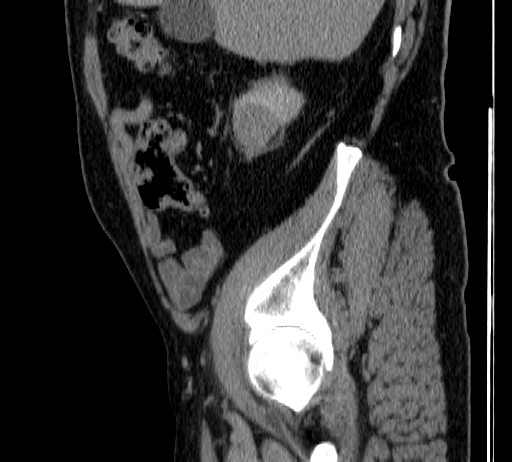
Sagittal reformat of a delayed-phase CT, soft-tissue window.
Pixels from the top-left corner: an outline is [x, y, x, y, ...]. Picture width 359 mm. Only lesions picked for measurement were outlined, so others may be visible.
Measured lesion:
- Tumor in the right kidney: 38 × 32 mm; outline [248, 103, 266, 106, 273, 111, 277, 124, 269, 135, 270, 139, 266, 148, 254, 156, 241, 150, 234, 141, 233, 121, 235, 111, 238, 106, 244, 106]
Pathology of the tumor in the right kidney: renal cell carcinoma of the clear cell type.